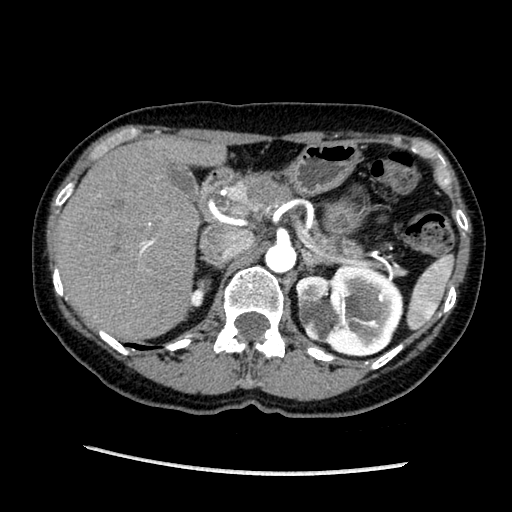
Arterial-phase CT, axial slice, soft-tissue window (W 350, L 50).
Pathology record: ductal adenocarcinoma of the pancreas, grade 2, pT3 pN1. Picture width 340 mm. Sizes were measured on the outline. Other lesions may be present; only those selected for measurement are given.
Selected for measurement:
- Mass in the body of the pancreas: 32 × 19 mm, mean 70 HU